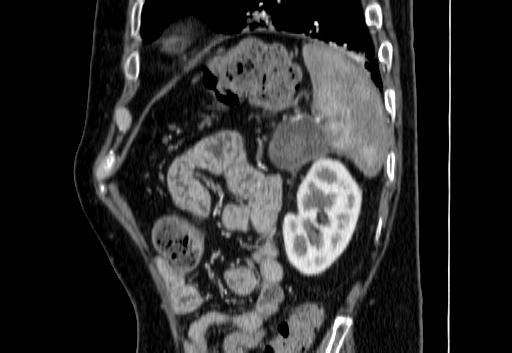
Sagittal reformat of a contrast-enhanced CT (arterial phase), soft-tissue window (W 360, L 60).
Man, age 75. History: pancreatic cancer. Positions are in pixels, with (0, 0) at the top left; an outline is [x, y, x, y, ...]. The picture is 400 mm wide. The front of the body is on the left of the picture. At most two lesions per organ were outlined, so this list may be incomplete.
Selected for measurement: A mass in the pancreas is seen (51 × 46 mm, mean 25 HU); outline [289, 115, 312, 115, 316, 122, 321, 123, 325, 139, 333, 150, 305, 164, 296, 173, 279, 168, 272, 163, 269, 151, 275, 127].